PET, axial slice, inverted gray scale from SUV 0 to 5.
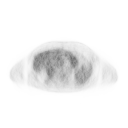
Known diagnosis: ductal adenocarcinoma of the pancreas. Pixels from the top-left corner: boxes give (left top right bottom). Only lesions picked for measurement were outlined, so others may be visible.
FINDINGS: The outer part of the region outlined for the mass in the tail of the pancreas is seen (mean SUV about 1.8); box (81 65 83 69).